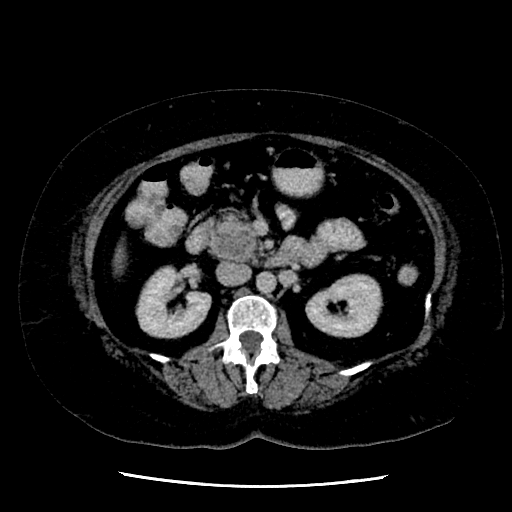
Venous-phase CT, axial slice, soft-tissue window (W 300, L 70).
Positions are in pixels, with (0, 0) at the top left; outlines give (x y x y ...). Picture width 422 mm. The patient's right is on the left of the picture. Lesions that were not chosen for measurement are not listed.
- Tumor in the head of the pancreas: 36 mm in long axis, averaging 60 HU; outline (235 229 248 232 252 236 254 244 253 248 246 256 241 258 229 258 217 255 211 248 211 240 215 234 222 231)
Tissue diagnosis of the tumor in the head of the pancreas: ductal adenocarcinoma of the pancreas.